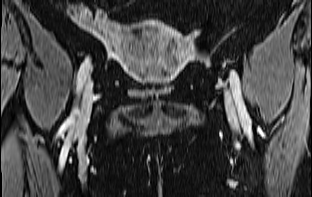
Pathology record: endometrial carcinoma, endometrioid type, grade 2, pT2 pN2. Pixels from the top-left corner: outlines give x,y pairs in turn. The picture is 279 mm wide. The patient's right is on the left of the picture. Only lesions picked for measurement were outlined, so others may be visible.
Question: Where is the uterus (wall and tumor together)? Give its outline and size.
Answer: Outline (146,18,158,18,193,42,194,47,191,52,195,57,186,62,173,80,161,84,144,84,133,80,111,57,112,45,106,41,106,34,121,25,130,25), 83 × 59 mm.
Coronal reformat of a post-contrast fat-suppressed T1-weighted MRI.